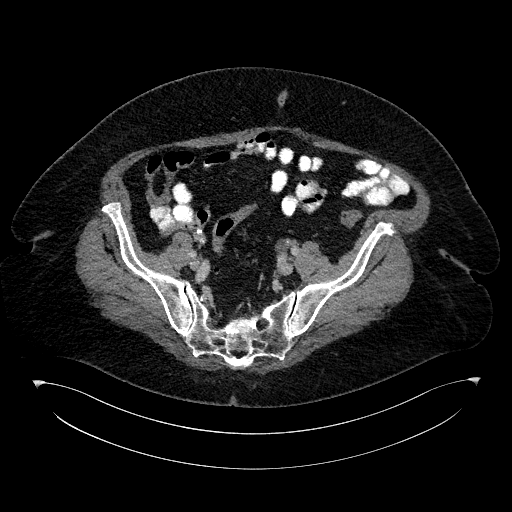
Picture 1: Axial slice of a venous-phase CT, soft-tissue window (W 350, L 50).
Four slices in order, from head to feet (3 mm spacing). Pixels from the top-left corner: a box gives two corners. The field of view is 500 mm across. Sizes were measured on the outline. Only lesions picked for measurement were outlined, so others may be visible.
The picture shows a left pelvic lymph node, 1.6 × 1.4 cm, mean 10 HU; box x1=275 y1=238 x2=288 y2=253.
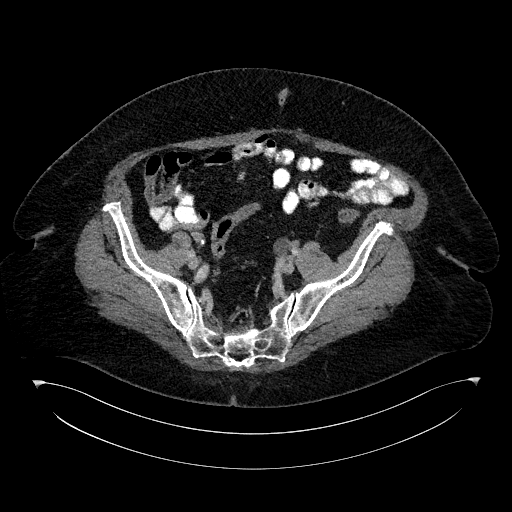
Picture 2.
A left pelvic lymph node is seen (1.7 cm in short axis, mean 0 HU); box x1=273 y1=238 x2=289 y2=255.
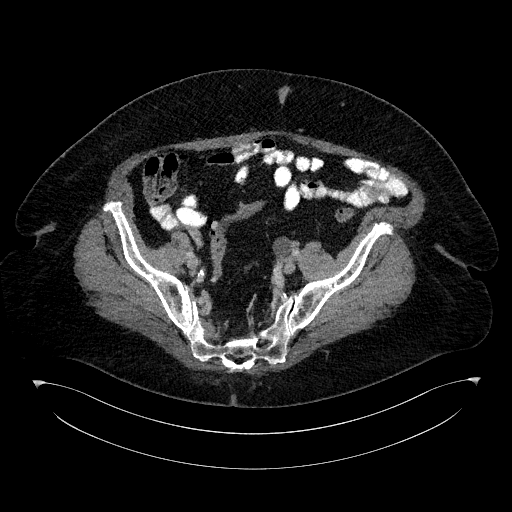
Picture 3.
A left pelvic lymph node is seen (1.9 cm in short axis, about 5 HU); box x1=272 y1=237 x2=291 y2=256.
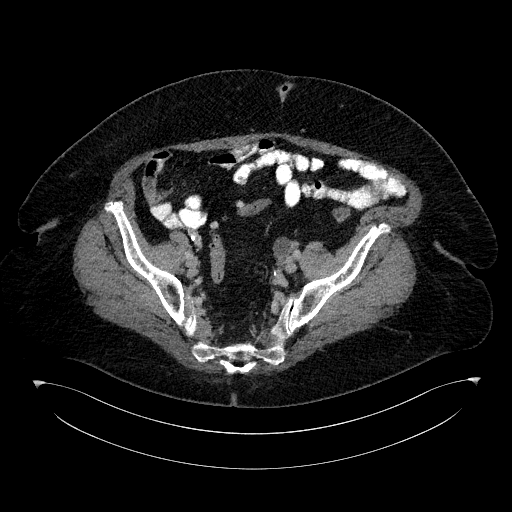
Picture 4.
The picture shows a left pelvic lymph node, 2.1 × 1.8 cm, averaging 5 HU; box x1=273 y1=237 x2=291 y2=256.